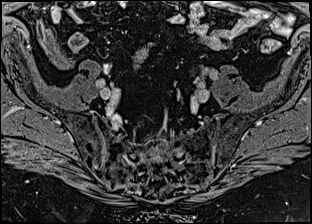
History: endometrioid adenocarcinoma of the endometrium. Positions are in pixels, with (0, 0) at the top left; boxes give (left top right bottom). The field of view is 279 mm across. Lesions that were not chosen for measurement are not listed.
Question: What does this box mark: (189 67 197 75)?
Answer: Edge of the region outlined as a left pelvic lymph node.
Axial slice of a post-contrast fat-suppressed T1-weighted MRI.